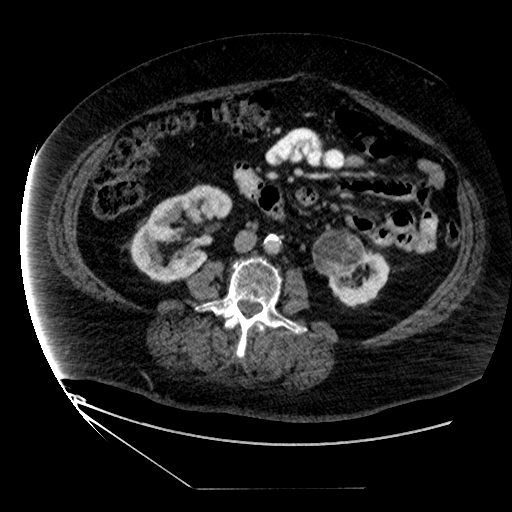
Contrast-enhanced CT, axial slice, soft-tissue window (W 400, L 90).
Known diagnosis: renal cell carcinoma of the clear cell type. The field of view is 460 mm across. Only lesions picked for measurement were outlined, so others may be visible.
The picture shows a left renal mass, 4.7 cm in long axis, mean 50 HU.